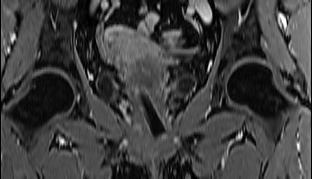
TECHNIQUE: Post-contrast fat-suppressed T1-weighted MRI, coronal reformat.
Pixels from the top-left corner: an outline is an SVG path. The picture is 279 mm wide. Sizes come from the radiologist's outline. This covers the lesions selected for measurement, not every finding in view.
FINDINGS: The uterus (wall and tumor together) is seen (4.3 × 3.1 cm); outline M134 29L141 31L154 43L156 57L129 64L122 62L116 52L110 47L120 31Z.
IMPRESSION: The tumor in the uterus proved to be endometrioid endometrial carcinoma.